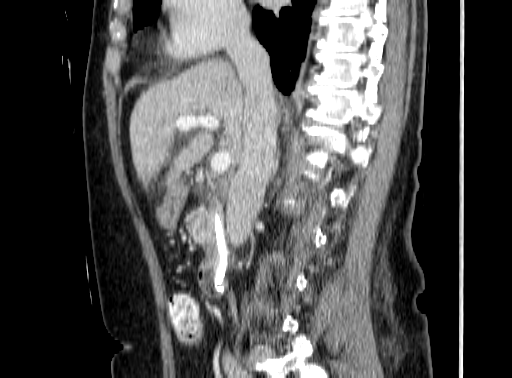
Venous-phase CT, sagittal reformat, soft-tissue window (W 350, L 50).
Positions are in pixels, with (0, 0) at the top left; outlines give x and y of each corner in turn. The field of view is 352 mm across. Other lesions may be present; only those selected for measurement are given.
- Mass in the head of the pancreas: 26 × 19 mm, averaging 110 HU; <outline>201 214 210 215 213 219 213 231 214 234 213 241 215 245 208 250 195 242 193 236 187 231 186 228 187 222 192 220 197 215</outline>
Tissue diagnosis of the mass in the head of the pancreas: pancreatic ductal adenocarcinoma.